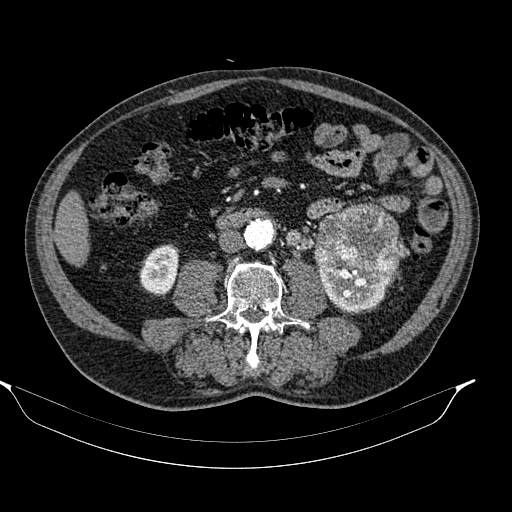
Picture 1: Contrast-enhanced CT (arterial phase), axial slice, soft-tissue window (W 400, L 40).
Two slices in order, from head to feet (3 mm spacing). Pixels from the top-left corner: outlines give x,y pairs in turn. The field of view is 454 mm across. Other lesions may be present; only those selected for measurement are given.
Selected for measurement: The picture shows a tumor in the left kidney, 8.0 × 7.2 cm, about 65 HU; outline (356,203,374,203,382,206,392,217,399,232,399,259,394,274,385,279,372,281,352,276,345,270,325,271,318,261,314,241,321,221).
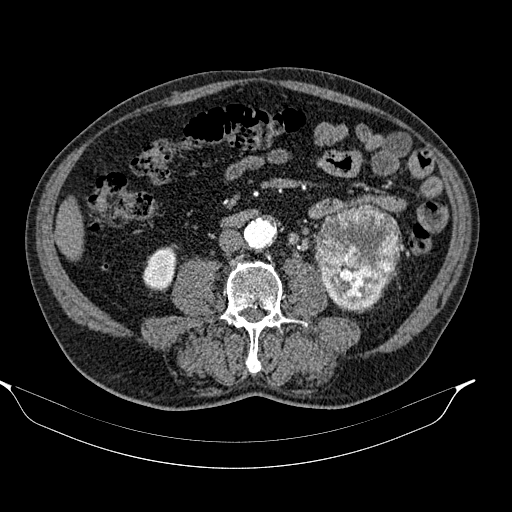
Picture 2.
Tumor in the left kidney: 7.8 × 7.3 cm, averaging 70 HU; outline (355,205,375,205,388,213,396,222,399,231,398,261,394,273,387,279,375,282,357,278,346,270,329,272,324,270,317,258,314,243,324,219).
Tissue diagnosis of the tumor in the left kidney: clear cell RCC.